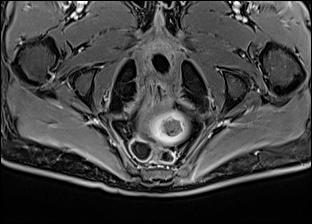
Post-contrast fat-suppressed T1-weighted MRI, oblique axial slice.
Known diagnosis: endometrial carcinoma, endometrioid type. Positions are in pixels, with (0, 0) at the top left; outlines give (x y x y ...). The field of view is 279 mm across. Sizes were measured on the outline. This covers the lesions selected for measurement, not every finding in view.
The outer part of the uterus is seen (3.4 × 2.8 cm); outline (163 113 177 113 182 115 186 121 186 133 184 138 177 143 166 143 160 141 151 134 150 124 152 119).